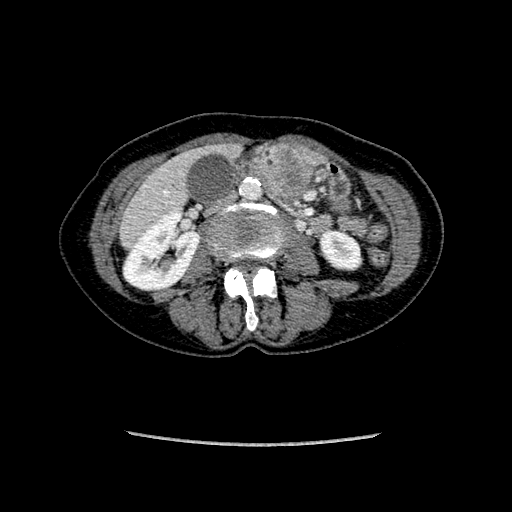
Contrast-enhanced CT, axial slice, soft-tissue window (W 300, L 70).
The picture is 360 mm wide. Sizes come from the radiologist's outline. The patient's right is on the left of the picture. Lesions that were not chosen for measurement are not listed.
- Pancreatic mass: 4.1 × 3.6 cm
Pathology of the pancreatic mass: pancreatic ductal adenocarcinoma.